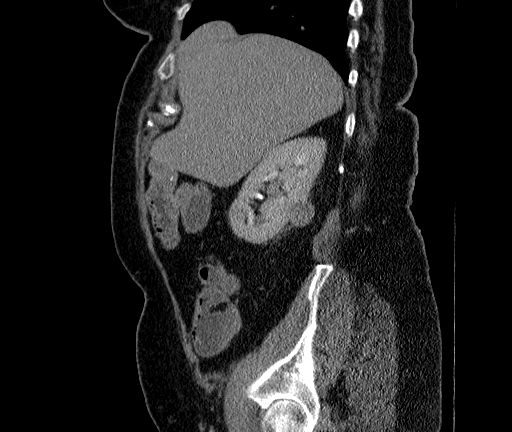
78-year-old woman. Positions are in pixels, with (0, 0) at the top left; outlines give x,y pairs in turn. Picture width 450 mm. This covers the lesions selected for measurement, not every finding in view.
The picture shows a tumor in the right kidney, 27 × 24 mm, averaging 65 HU; outline (297,199,309,200,314,207,311,221,303,226,295,226,291,224,284,211,287,205).
Tissue diagnosis of the tumor in the right kidney: clear cell renal cell carcinoma.
Contrast-enhanced CT (delayed phase), sagittal reformat, soft-tissue window (W 400, L 90).